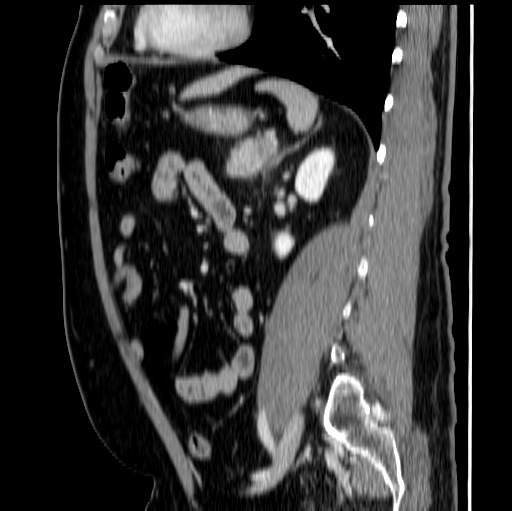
Sagittal reformat of a CT, soft-tissue window (W 360, L 60).
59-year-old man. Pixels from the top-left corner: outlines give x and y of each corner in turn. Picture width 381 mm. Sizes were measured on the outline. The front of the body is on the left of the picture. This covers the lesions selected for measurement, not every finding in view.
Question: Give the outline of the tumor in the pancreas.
Answer: <outline>255 134 265 135 266 140 273 145 274 160 268 170 255 170 257 162 263 160 263 158 249 150 233 150 232 148 234 145</outline>, 3.3 × 2.8 cm.